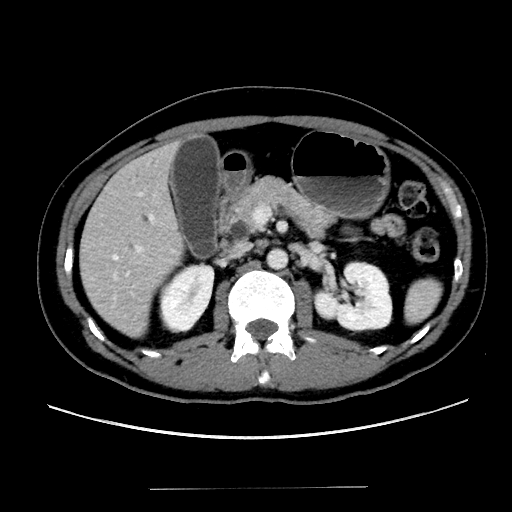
Picture 1: Axial slice of a contrast-enhanced CT, soft-tissue window (W 300, L 70).
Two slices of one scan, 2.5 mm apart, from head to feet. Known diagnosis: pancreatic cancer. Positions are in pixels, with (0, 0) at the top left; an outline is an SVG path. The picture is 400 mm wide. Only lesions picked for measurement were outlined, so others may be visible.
FINDINGS: The picture shows a perihepatic lymph node, 20 × 12 mm, about 65 HU; outline M222 238L244 241L243 243L228 252L221 251L220 248V240Z.
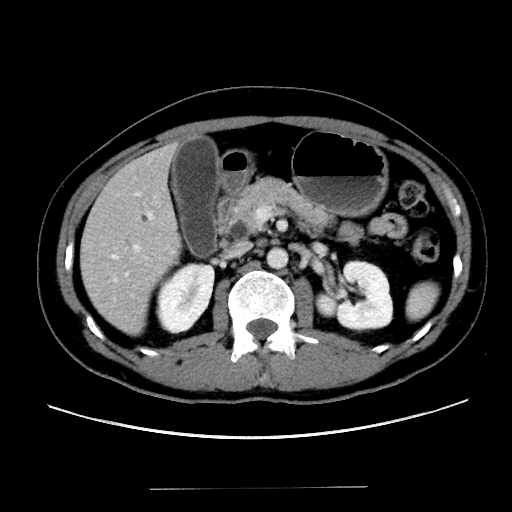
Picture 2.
FINDINGS: Perihepatic lymph node: 9 mm in short axis, averaging 75 HU; outline M223 238L241 241L228 248L220 247V241Z.